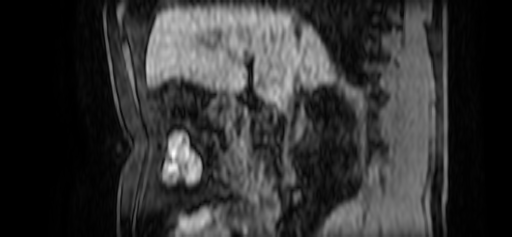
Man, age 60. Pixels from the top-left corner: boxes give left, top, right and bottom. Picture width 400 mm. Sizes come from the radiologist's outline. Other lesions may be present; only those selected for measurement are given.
- Mass in the head of the pancreas: 3.5 cm in long axis; <box>221 150 257 191</box>
The mass in the head of the pancreas proved to be ductal adenocarcinoma of the pancreas.
Sagittal reformat of a fat-suppressed T1-weighted MRI.